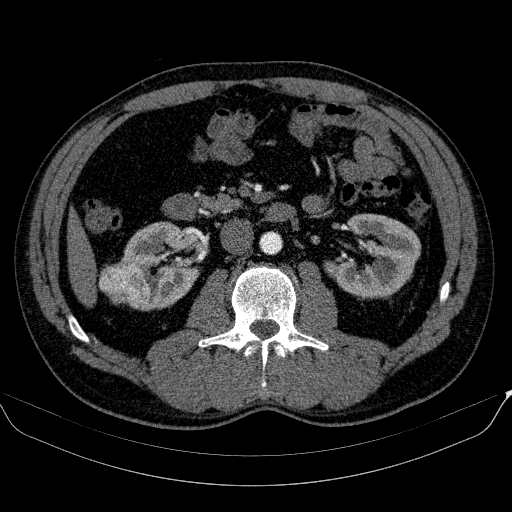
Picture 1: Axial slice of an arterial-phase CT, soft-tissue window (W 400, L 90).
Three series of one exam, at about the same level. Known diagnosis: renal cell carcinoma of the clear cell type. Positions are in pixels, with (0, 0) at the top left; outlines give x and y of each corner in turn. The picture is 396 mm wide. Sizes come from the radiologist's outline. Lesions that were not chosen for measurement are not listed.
[{"finding": "tumor in the right kidney", "details": "3.5 × 3.2 cm, averaging 125 HU", "outline": "<outline>120 262 136 268 141 276 142 283 140 289 132 297 122 303 115 304 109 302 106 293 100 289 98 281 105 265</outline>"}]
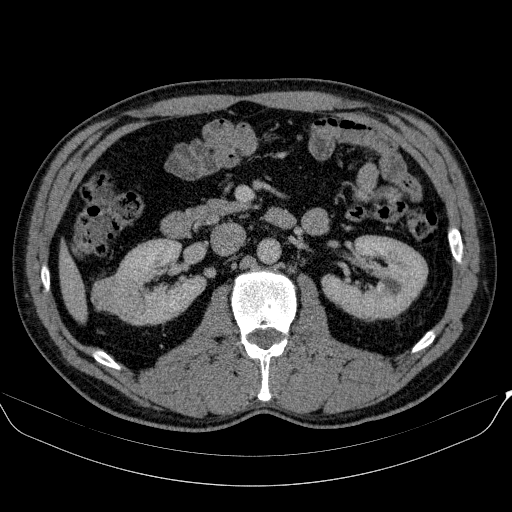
Picture 2: Contrast-enhanced CT, axial slice, soft-tissue window (W 360, L 60).
[{"finding": "tumor in the right kidney", "details": "5.0 cm in long axis, about 70 HU", "outline": "<outline>120 274 137 280 149 298 147 320 135 325 96 308 91 300 94 282</outline>"}]
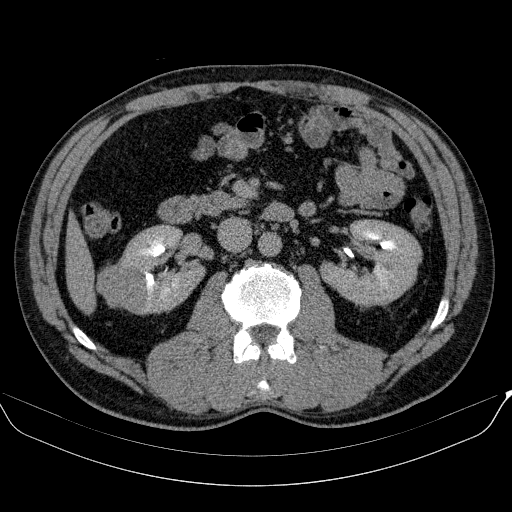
Picture 3: Contrast-enhanced CT, axial slice, soft-tissue window (W 350, L 50).
[{"finding": "tumor in the right kidney", "details": "3.7 × 3.5 cm, averaging 50 HU", "outline": "<outline>121 262 132 268 139 276 140 279 139 287 134 294 115 307 111 308 108 307 104 298 96 291 95 287 96 275 98 270 102 267</outline>"}]
Mean attenuation of the tumor in the right kidney: 125 HU on picture 1 (arterial phase), 70 HU on picture 2 and 50 HU on picture 3.